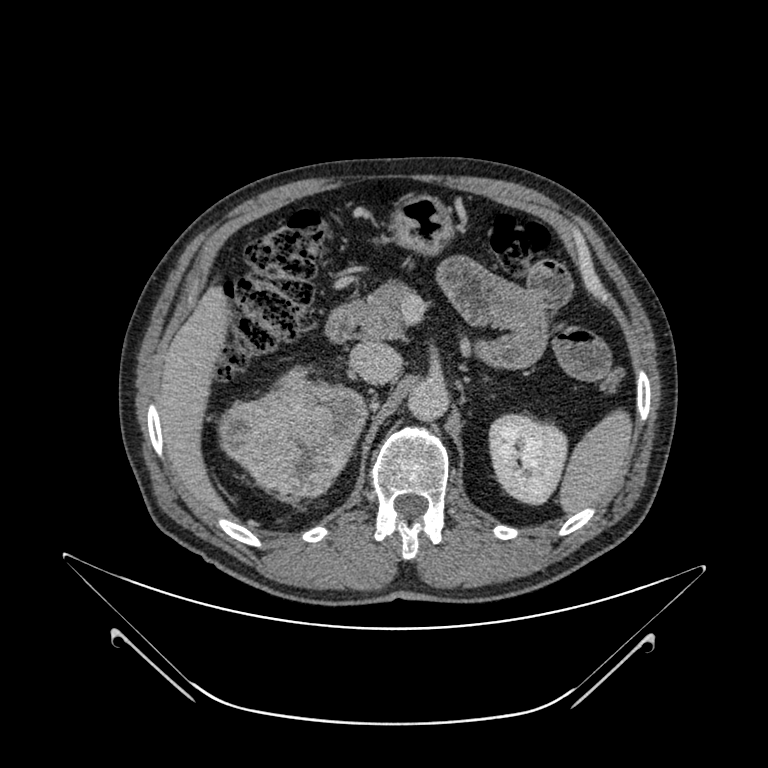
Picture 1: Axial slice of a venous-phase CT, soft-tissue window (W 400, L 50).
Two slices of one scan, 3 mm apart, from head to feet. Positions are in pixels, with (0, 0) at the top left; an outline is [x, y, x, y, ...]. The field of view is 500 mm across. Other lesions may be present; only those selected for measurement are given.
The outlined region in the right kidney is seen (101 × 86 mm); outline [294, 365, 306, 365, 309, 379, 315, 383, 354, 388, 364, 396, 368, 406, 368, 422, 345, 466, 327, 489, 307, 500, 287, 499, 263, 486, 224, 452, 217, 436, 219, 417, 232, 403, 258, 400, 268, 394, 279, 375].
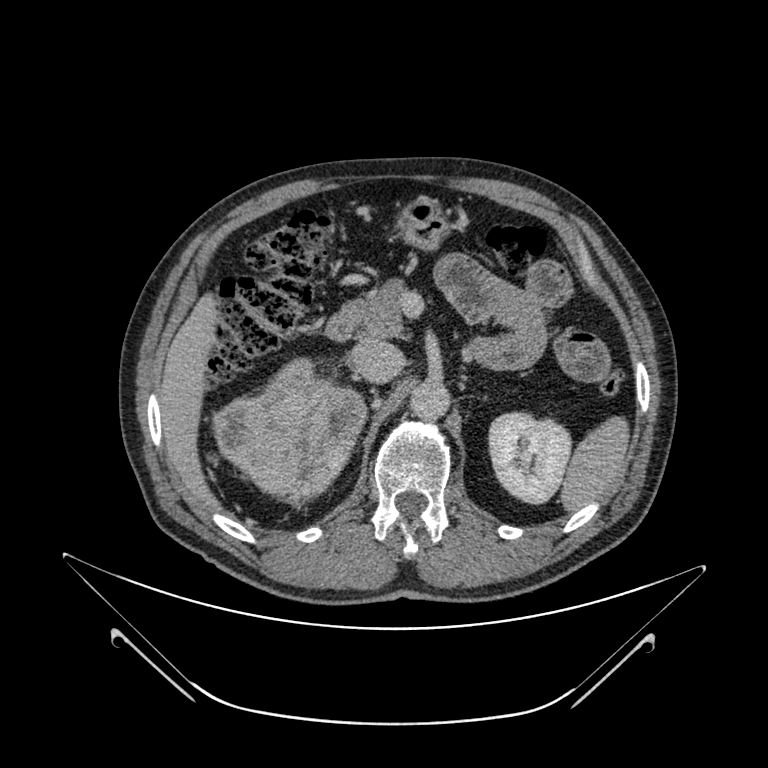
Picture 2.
The outlined region in the right kidney is seen (104 × 92 mm); outline [305, 358, 314, 364, 319, 376, 360, 392, 369, 407, 369, 414, 360, 438, 327, 490, 314, 501, 294, 504, 277, 498, 253, 483, 225, 460, 218, 450, 211, 428, 212, 419, 221, 407, 241, 396, 251, 396, 259, 392, 277, 370, 288, 363].